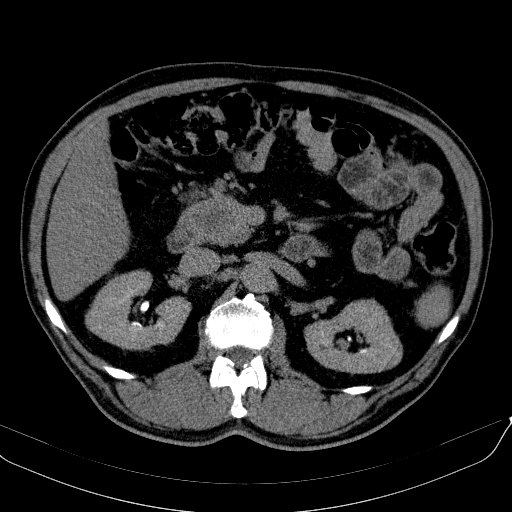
Picture 1: CT, axial slice, soft-tissue window (W 300, L 70).
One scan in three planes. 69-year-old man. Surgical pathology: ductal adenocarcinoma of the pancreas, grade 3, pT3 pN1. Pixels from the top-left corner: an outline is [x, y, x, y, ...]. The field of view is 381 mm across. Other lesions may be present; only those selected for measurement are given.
FINDINGS: Pancreatic head mass: 31 × 23 mm; outline [203, 202, 220, 202, 229, 207, 232, 216, 232, 223, 229, 227, 222, 231, 207, 231, 197, 225, 193, 218, 193, 210, 197, 204].
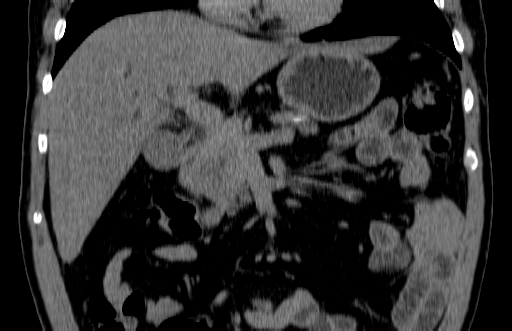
Picture 2: Coronal reformat of a CT, soft-tissue window (W 300, L 70).
FINDINGS: Pancreatic head mass: 31 × 26 mm; outline [209, 156, 224, 156, 225, 165, 232, 170, 232, 177, 227, 190, 222, 195, 211, 195, 193, 174, 196, 167].
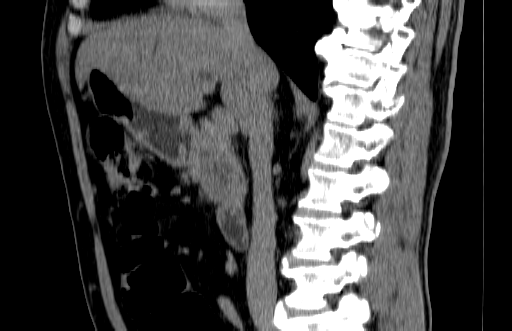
Picture 3: CT, sagittal reformat, soft-tissue window (W 300, L 70).
FINDINGS: A pancreatic head mass is seen (32 × 24 mm); outline [213, 156, 226, 156, 233, 165, 231, 170, 231, 181, 233, 190, 228, 195, 213, 195, 208, 190, 206, 181, 201, 174, 201, 170, 207, 166, 210, 158].
Whole pancreatic head mass: 32 × 24 × 30 mm (long axis, short axis, height); volume about 10 mL.